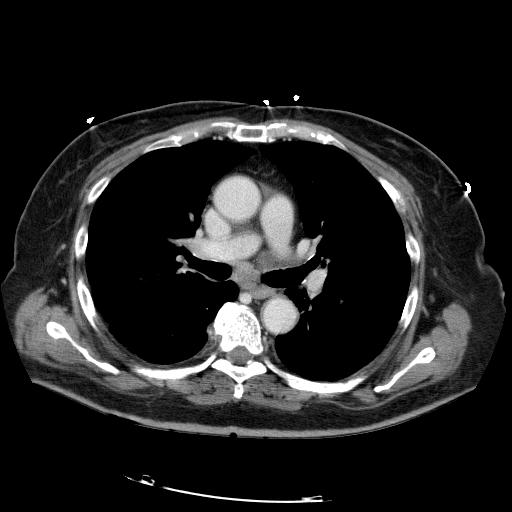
Picture 1: Axial slice of a contrast-enhanced CT through the chest, soft-tissue window (W 350, L 50), mean of 3 thin slices.
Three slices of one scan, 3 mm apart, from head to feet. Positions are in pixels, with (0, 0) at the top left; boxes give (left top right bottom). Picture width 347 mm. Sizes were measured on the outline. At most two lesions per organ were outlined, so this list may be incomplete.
Mediastinal lymph node: 20 × 17 mm, averaging 65 HU; box (233 262 258 289).
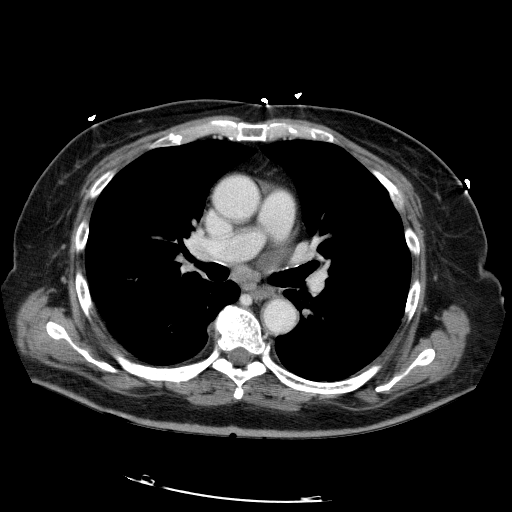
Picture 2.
Mediastinal lymph node: 20 × 17 mm, averaging 65 HU; box (231 264 260 290).
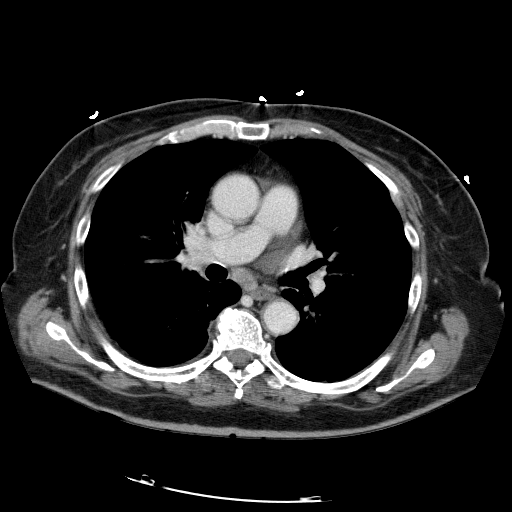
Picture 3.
Mediastinal lymph node: 21 × 12 mm, about 70 HU; box (231 267 257 290).